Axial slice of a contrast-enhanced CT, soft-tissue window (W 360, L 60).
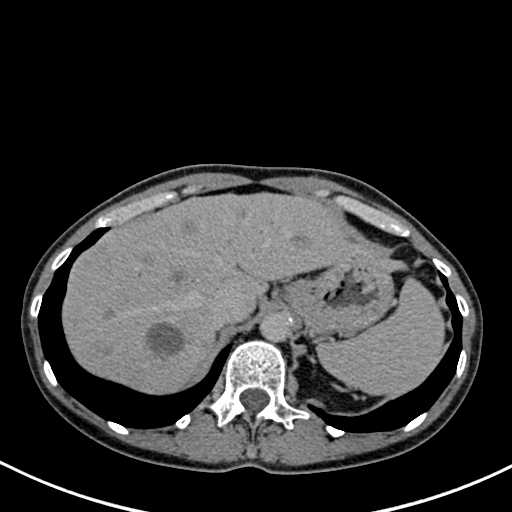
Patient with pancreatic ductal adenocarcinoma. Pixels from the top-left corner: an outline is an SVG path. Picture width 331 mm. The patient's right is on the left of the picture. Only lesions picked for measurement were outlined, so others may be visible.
FINDINGS: A hepatic mass is seen (27 mm in long axis, mean 20 HU); outline M164 321L177 325L184 334L185 341L183 350L175 356L168 358L155 356L146 344V332L150 324L154 322Z.